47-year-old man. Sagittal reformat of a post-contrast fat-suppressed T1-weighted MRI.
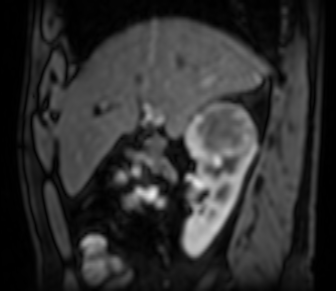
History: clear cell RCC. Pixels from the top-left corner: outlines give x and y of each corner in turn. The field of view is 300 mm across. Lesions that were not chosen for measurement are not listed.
- Mass in the right kidney: 66 × 50 mm; <outline>212 101 241 104 256 129 254 144 215 161 197 161 187 151 184 141 184 132 193 115</outline>